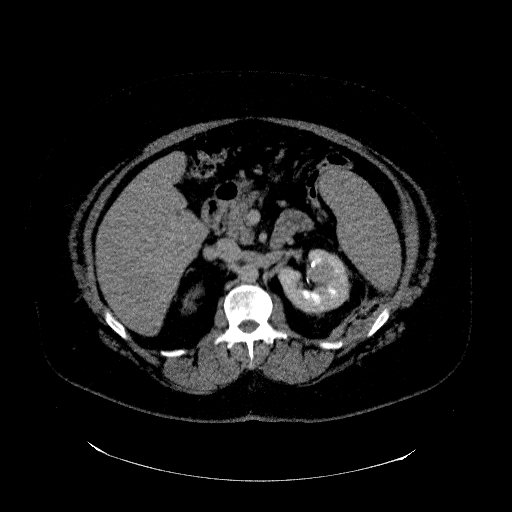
Picture 1: Contrast-enhanced CT, axial slice, soft-tissue window (W 300, L 70).
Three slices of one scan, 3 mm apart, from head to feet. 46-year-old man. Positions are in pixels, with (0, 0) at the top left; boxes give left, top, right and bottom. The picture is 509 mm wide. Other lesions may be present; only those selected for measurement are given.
The picture shows a left renal mass, 26 mm in long axis, averaging 70 HU; <box>310 261 335 283</box>.
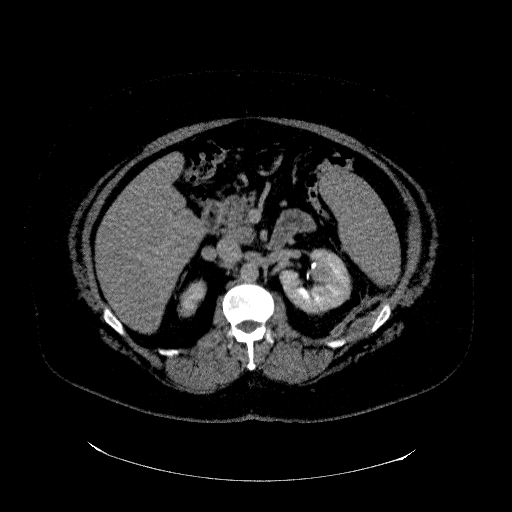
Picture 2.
Left renal mass: 22 mm in long axis, about 75 HU; <box>312 264 332 282</box>.
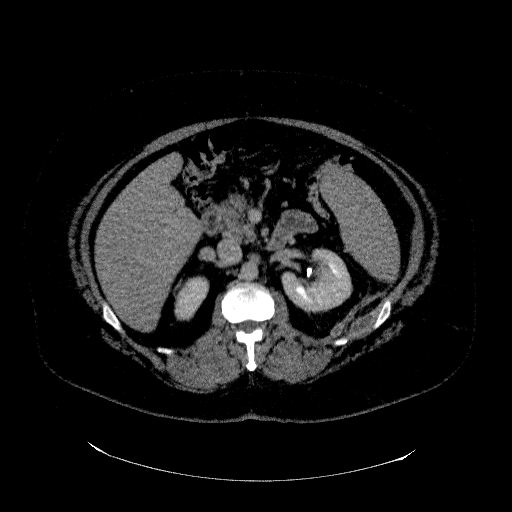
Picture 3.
The edge of the left renal mass is seen (16 × 14 mm); <box>316 267 330 280</box>.
The left renal mass proved to be renal cell carcinoma of the clear cell type.